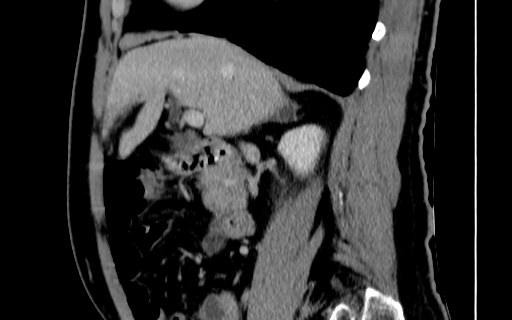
TECHNIQUE: Sagittal reformat of a contrast-enhanced CT, soft-tissue window (W 300, L 70).
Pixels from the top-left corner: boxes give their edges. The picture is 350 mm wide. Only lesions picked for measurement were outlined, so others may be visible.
FINDINGS: Right adrenal lesion: 19 × 14 mm, mean 10 HU; box (left=276, top=102, right=300, bottom=122).